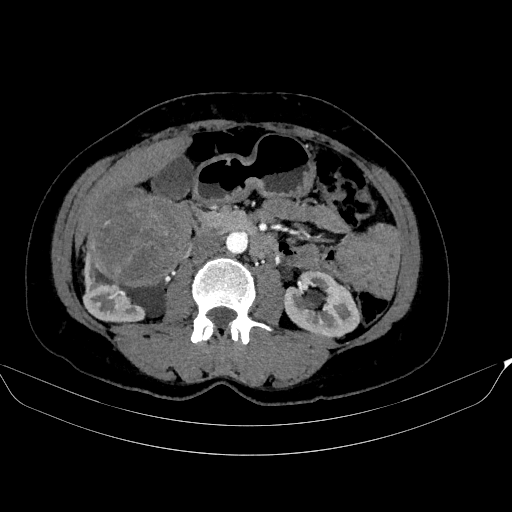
Picture 1: Axial slice of an arterial-phase CT, soft-tissue window (W 300, L 70).
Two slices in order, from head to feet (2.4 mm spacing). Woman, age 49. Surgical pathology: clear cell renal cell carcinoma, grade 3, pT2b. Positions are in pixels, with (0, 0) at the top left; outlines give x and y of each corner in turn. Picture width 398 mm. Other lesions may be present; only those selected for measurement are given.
The picture shows a mass in the right kidney, 83 × 78 mm, averaging 50 HU; <outline>123 187 141 188 177 204 185 210 190 223 189 239 177 264 166 276 146 285 127 285 109 275 91 257 87 246 94 212 106 197</outline>.
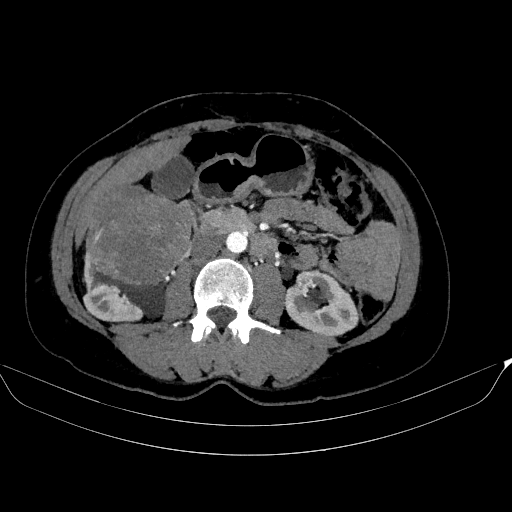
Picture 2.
The picture shows a mass in the right kidney, 83 mm in long axis, about 50 HU; <outline>125 185 140 186 176 203 184 209 189 220 188 240 180 260 159 279 140 285 124 283 104 271 91 257 86 243 95 209 114 189</outline>.